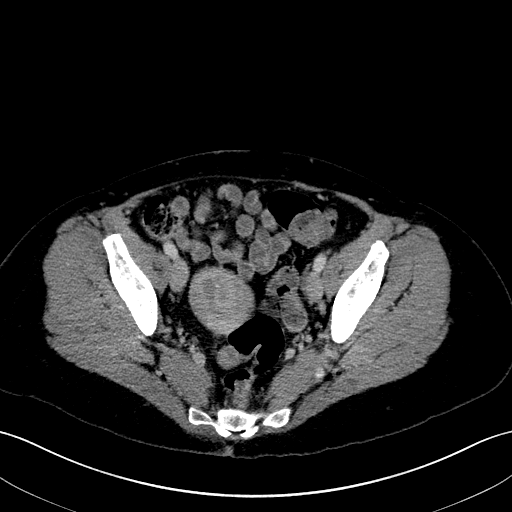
Picture 1: Contrast-enhanced CT, axial slice, soft-tissue window (W 300, L 70).
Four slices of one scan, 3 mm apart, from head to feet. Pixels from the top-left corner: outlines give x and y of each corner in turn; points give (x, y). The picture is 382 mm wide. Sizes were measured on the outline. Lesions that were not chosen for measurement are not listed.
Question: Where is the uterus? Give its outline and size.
Answer: <outline>218 268 233 273 252 292 251 312 224 334 215 334 203 326 190 303 190 284 194 275 204 269</outline>, 5.1 cm in long axis, about 80 HU.
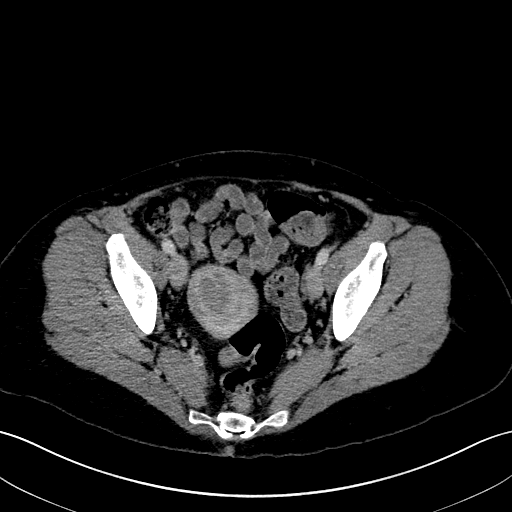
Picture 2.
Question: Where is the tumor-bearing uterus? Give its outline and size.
Answer: <outline>209 264 220 265 235 271 253 287 257 298 257 309 254 316 238 329 219 339 212 338 194 317 187 296 187 286 192 273 197 268</outline>, 5.7 cm in long axis, mean 80 HU.
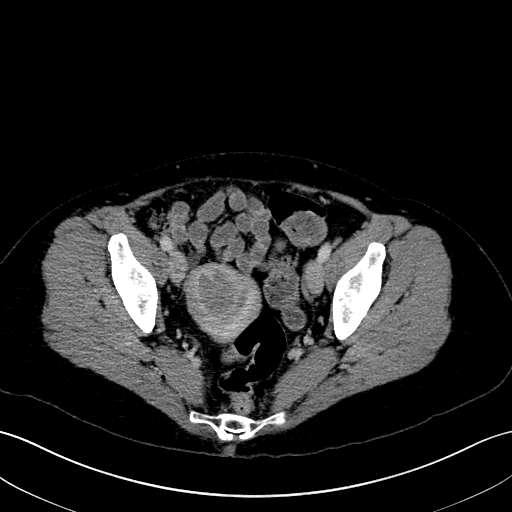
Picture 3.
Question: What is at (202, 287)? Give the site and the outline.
Answer: Tumor-bearing uterus, 7.2 cm in long axis, about 80 HU; <outline>191 254 199 256 201 265 216 263 233 268 254 280 259 289 261 309 258 316 230 342 219 342 206 334 187 310 185 282 190 271 187 258</outline>.
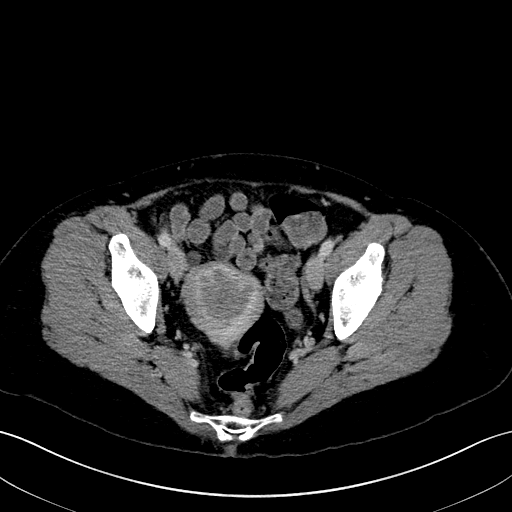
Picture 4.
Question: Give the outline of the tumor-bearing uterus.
Answer: <outline>226 249 228 264 237 270 252 275 260 286 263 309 229 351 222 351 209 341 188 315 182 300 182 288 189 269 186 263 188 252 197 252 200 262 209 263 219 250</outline>, 8.0 cm in long axis, about 80 HU.
The tumor in the uterus proved to be endometrial carcinoma, endometrioid type.